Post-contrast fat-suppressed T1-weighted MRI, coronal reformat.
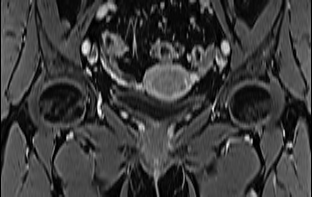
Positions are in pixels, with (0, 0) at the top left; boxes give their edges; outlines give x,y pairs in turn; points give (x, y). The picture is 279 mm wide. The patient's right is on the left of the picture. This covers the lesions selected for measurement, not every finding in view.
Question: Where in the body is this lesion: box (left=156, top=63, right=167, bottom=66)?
Answer: Tumor in the uterus (part 1 of 2), 11 × 3 mm.
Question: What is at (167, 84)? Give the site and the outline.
Answer: Tumor in the uterus (part 2 of 2), 33 × 26 mm; outline (159,69,175,69,185,74,183,78,186,83,186,87,183,91,176,94,173,97,164,97,159,95,158,92,151,86,150,83,153,74,156,73).
The tumor in the uterus proved to be endometrioid endometrial carcinoma.